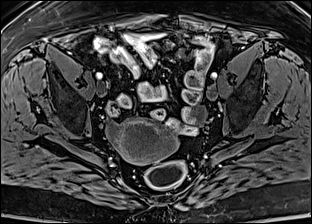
Picture 1: Post-contrast fat-suppressed T1-weighted MRI, axial slice.
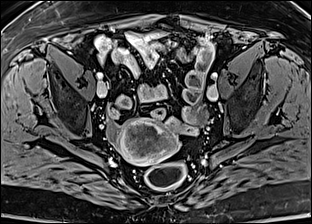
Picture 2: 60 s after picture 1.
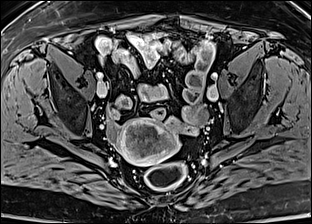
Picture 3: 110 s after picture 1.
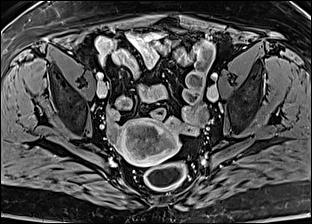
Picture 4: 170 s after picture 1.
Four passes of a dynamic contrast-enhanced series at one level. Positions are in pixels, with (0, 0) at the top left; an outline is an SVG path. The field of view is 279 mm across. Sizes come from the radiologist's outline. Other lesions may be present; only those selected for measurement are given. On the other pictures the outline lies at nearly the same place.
- Uterus with the tumor inside it: 5.6 × 4.3 cm; outline M155 119L175 132L179 147L176 153L147 165L136 164L124 158L120 151V130L132 120Z
Signal of the uterus with the tumor inside it, relative to picture 1: 1.5× on picture 2, 1.6× on picture 3 and 1.6× on picture 4.
The tumor in the uterus proved to be endometrioid adenocarcinoma of the endometrium.